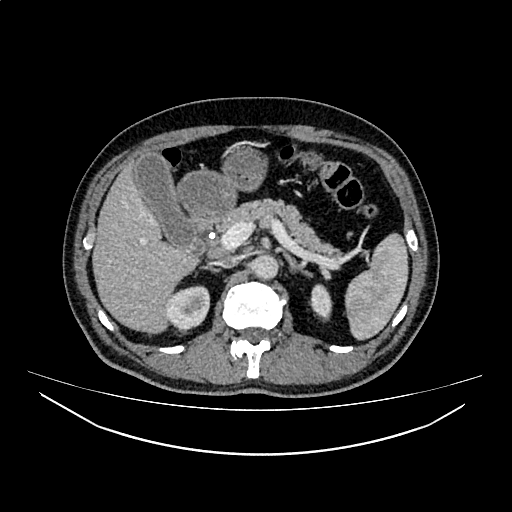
Contrast-enhanced CT, axial slice, soft-tissue window.
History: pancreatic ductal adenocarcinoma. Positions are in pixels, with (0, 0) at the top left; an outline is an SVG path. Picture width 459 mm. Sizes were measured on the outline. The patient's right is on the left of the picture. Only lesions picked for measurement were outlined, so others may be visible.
Left adrenal mass: 23 × 9 mm; outline M291 265H296L312 273V276L308 277L299 272L292 274L289 272V267Z.